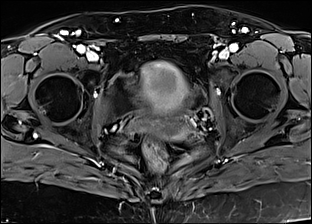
Picture 1: Post-contrast fat-suppressed T1-weighted MRI, axial slice.
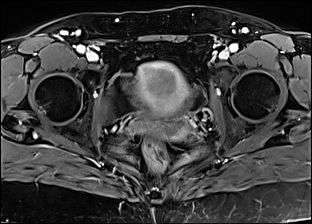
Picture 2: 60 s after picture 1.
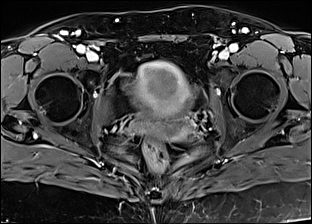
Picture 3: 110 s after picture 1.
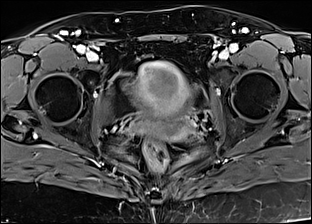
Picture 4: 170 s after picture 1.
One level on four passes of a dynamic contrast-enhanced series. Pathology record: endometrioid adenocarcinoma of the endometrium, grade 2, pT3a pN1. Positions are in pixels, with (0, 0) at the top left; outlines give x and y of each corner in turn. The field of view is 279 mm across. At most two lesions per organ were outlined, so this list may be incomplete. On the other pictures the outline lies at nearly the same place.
The picture shows the uterus with the tumor inside it, 52 × 43 mm; <outline>166 60 183 73 187 92 179 109 168 114 158 114 144 104 138 92 138 70 143 63</outline>.